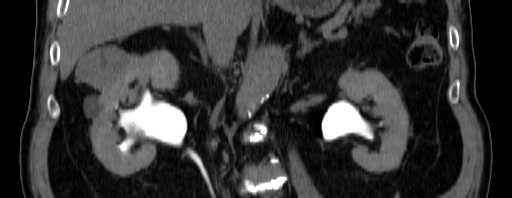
Contrast-enhanced CT (delayed phase), coronal reformat, soft-tissue window.
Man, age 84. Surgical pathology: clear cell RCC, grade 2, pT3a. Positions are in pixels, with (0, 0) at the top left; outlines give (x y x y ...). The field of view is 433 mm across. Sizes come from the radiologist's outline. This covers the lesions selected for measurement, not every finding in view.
[{"finding": "mass in the right kidney", "details": "4.9 × 3.9 cm", "outline": "(103 44 112 44 128 53 132 64 120 87 99 91 76 76 77 63 87 51)"}, {"finding": "lesion in the left adrenal gland", "details": "1.5 cm in long axis", "outline": "(301 48 312 48 310 52 298 57 297 51)"}]